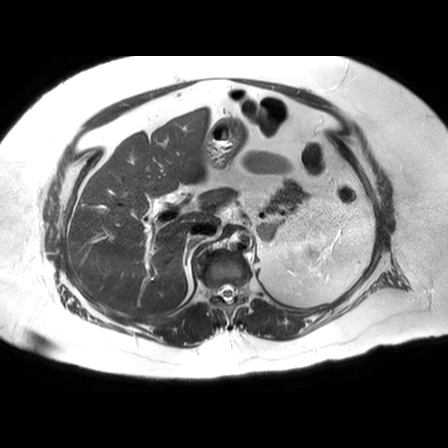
Picture 1: T2-weighted MRI, axial slice.
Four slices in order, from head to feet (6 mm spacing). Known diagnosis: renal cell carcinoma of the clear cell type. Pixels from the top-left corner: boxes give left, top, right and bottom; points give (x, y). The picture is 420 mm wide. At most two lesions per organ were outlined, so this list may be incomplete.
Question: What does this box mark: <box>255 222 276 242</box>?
Answer: Left adrenal lesion, 21 × 21 mm.
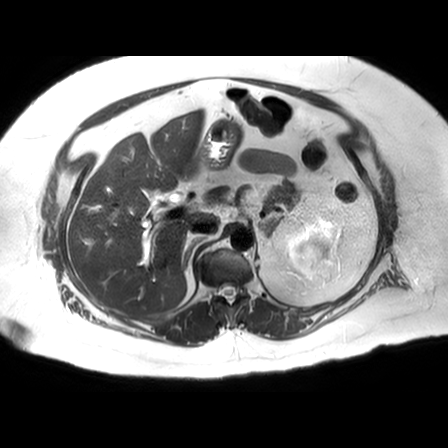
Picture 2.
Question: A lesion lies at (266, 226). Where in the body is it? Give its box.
Answer: Left adrenal lesion, 22 mm in long axis; <box>257 218 278 237</box>.
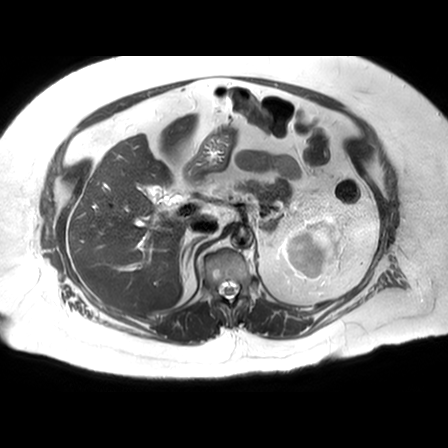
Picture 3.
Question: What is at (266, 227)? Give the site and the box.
Answer: Left adrenal lesion, 19 mm in long axis; <box>258 218 277 234</box>.
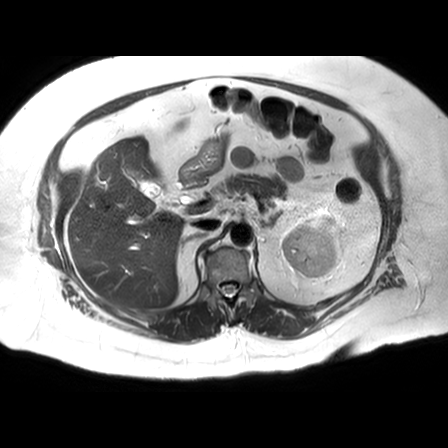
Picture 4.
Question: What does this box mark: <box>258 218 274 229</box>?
Answer: Outer part of the left adrenal lesion, 16 × 11 mm.